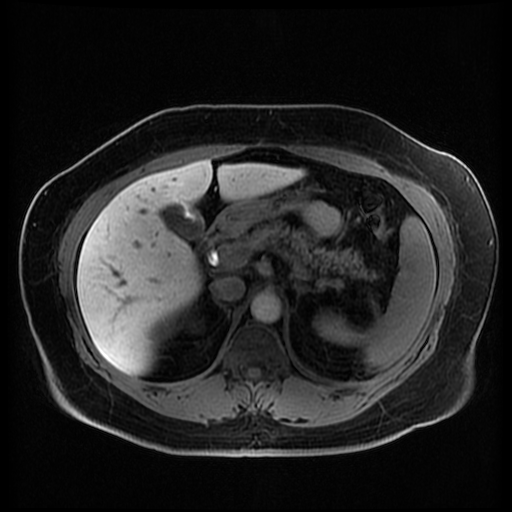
Picture 1: Post-contrast fat-suppressed T1-weighted MRI, axial slice.
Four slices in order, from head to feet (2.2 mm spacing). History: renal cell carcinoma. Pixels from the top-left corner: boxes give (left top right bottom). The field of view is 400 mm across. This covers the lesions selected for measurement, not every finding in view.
- Edge of the mass in the right kidney: 20 × 19 mm; box (184 311 207 335)
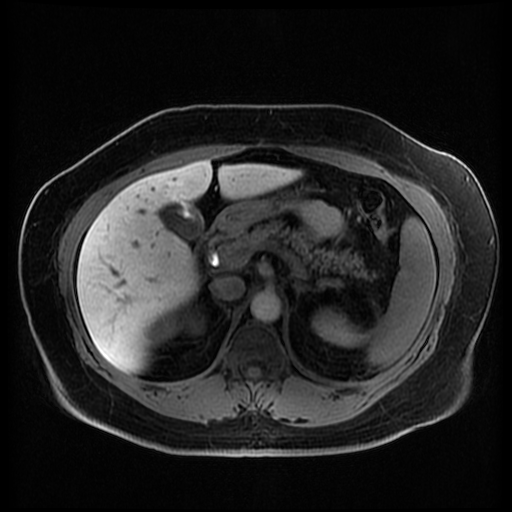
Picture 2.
- Edge of the mass in the right kidney: 23 mm in long axis; box (182 310 209 337)
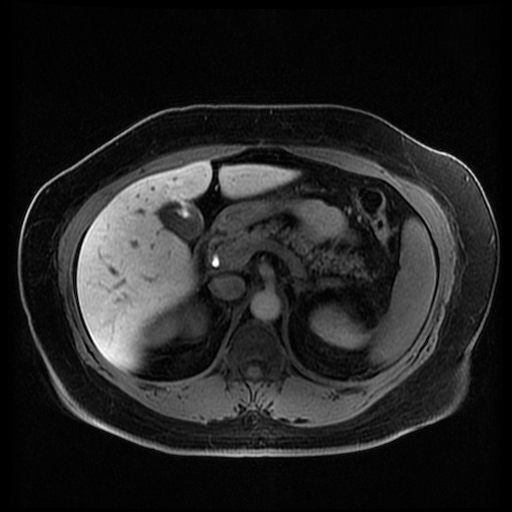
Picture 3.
- Edge of the mass in the right kidney: 27 × 25 mm; box (178 305 210 338)
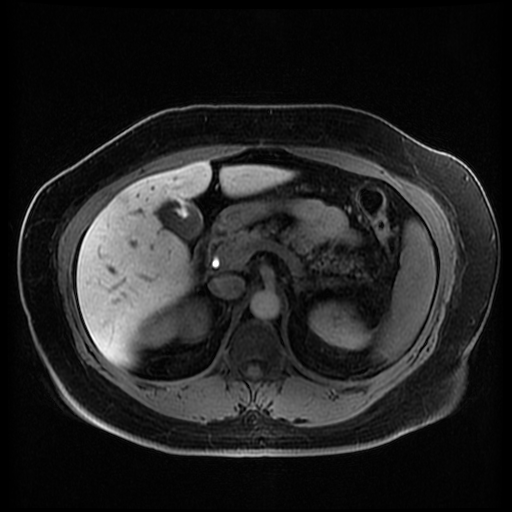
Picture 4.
- Mass in the right kidney: 36 mm in long axis; box (174 298 213 343)